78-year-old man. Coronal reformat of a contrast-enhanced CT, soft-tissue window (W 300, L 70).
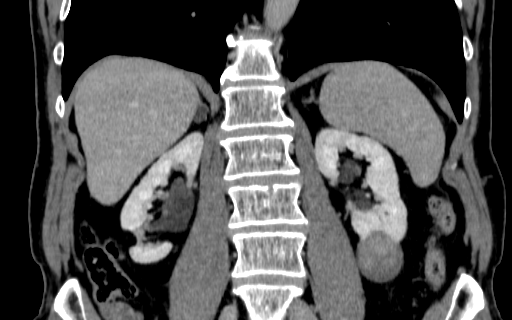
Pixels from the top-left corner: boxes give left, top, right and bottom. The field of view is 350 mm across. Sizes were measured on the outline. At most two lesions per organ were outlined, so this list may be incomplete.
FINDINGS:
1. Right adrenal lesion: 15 × 9 mm; <box>194 102 208 122</box>.
2. The picture shows a tumor in the left kidney, 36 mm in long axis; <box>356 234 403 282</box>.
IMPRESSION: Pathology of the tumor in the left kidney: renal cell carcinoma of the clear cell type.